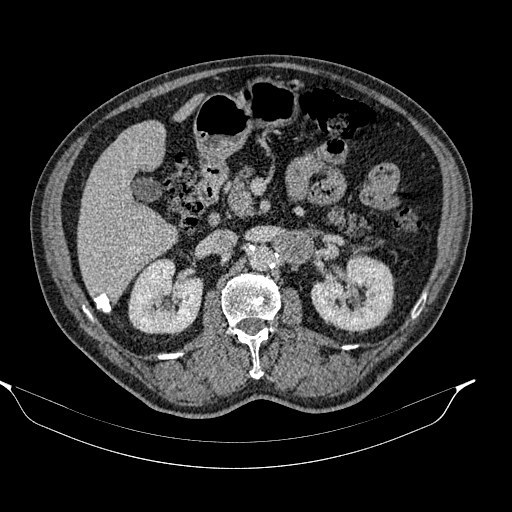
Axial slice of a contrast-enhanced CT (venous phase), soft-tissue window (W 400, L 40).
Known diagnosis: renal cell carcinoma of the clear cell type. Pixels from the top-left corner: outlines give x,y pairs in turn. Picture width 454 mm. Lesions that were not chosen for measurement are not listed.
- Retroperitoneal lymph node: 28 mm in short axis, averaging 50 HU; outline (284,231,296,231,304,233,309,236,313,242,312,253,307,260,301,262,288,261,275,250,273,245,274,237)